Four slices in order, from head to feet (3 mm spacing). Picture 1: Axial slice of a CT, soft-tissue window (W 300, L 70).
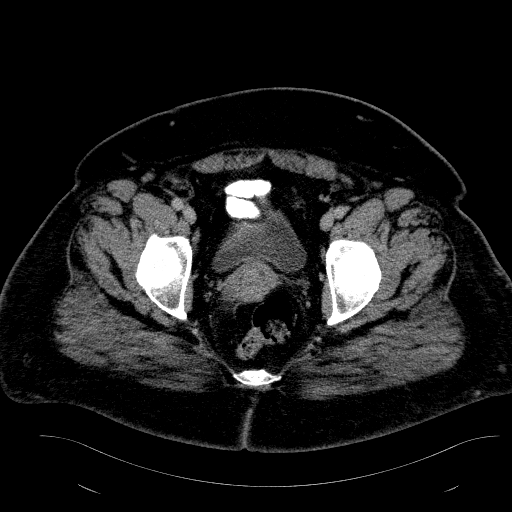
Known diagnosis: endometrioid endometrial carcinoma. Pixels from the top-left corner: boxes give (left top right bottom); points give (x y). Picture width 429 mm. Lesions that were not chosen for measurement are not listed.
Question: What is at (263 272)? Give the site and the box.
Answer: Outer part of the outlined region in the uterus, 14 × 10 mm; box (255 268 268 282).
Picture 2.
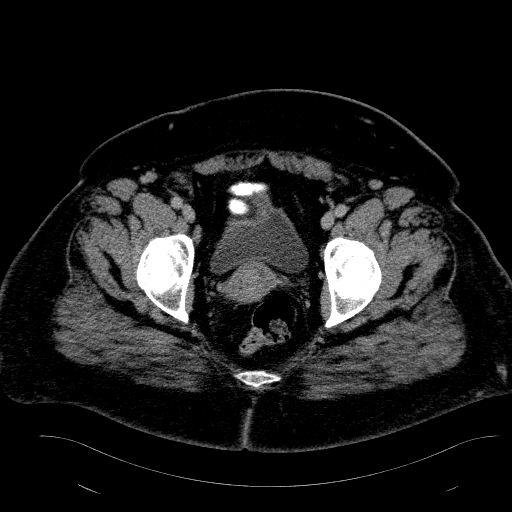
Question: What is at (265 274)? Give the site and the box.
Answer: Outer part of the outlined region in the uterus, 13 mm in long axis; box (256 268 267 280).
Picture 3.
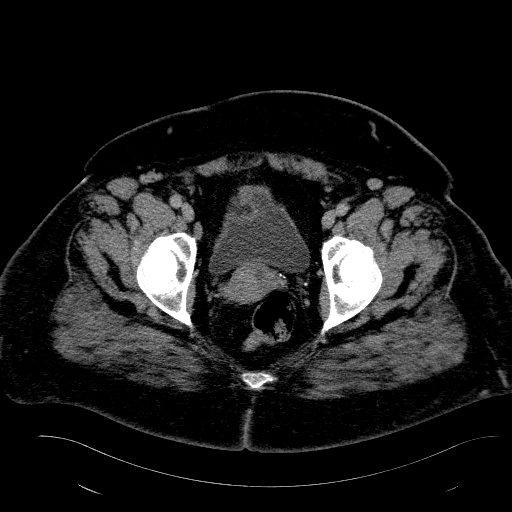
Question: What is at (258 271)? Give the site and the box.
Answer: Edge of the outlined region in the uterus, 14 × 11 mm; box (252 268 266 282).
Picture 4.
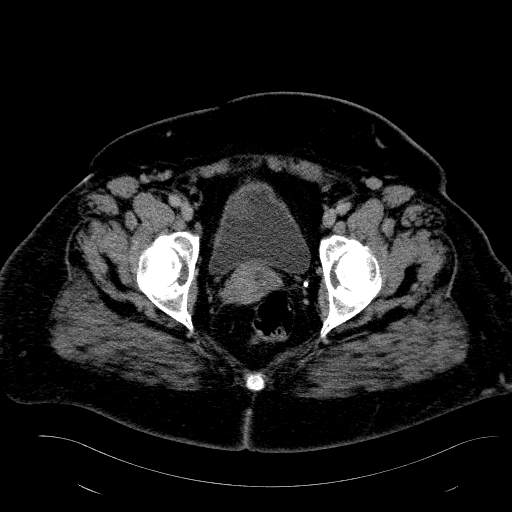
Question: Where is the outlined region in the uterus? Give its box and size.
Answer: Box (250 268 266 285), 16 mm in long axis, averaging 30 HU.